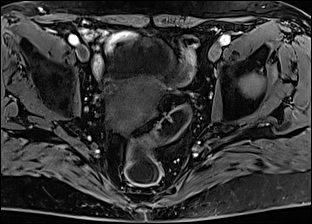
Picture 1: Axial slice of a post-contrast fat-suppressed T1-weighted MRI.
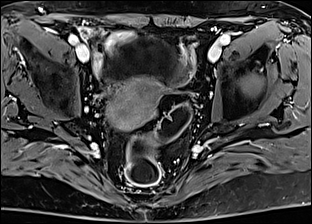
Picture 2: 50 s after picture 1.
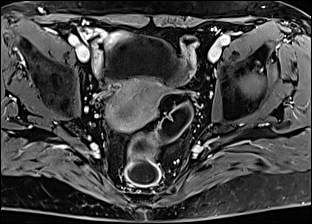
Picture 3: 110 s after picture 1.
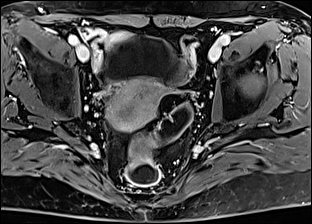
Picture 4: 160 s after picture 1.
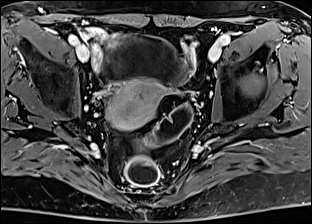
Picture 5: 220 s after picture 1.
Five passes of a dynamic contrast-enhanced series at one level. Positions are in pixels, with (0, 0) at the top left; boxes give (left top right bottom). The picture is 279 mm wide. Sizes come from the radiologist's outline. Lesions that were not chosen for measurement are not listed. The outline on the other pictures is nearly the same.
FINDINGS: Uterus with the tumor inside it: 51 mm in long axis; box (106 82 156 130).
Signal of the uterus with the tumor inside it, relative to picture 1: 1.8× on picture 2, 1.9× on picture 3, 2.0× on picture 4 and 2.0× on picture 5.
IMPRESSION: The tumor in the uterus proved to be endometrial carcinoma, endometrioid type.